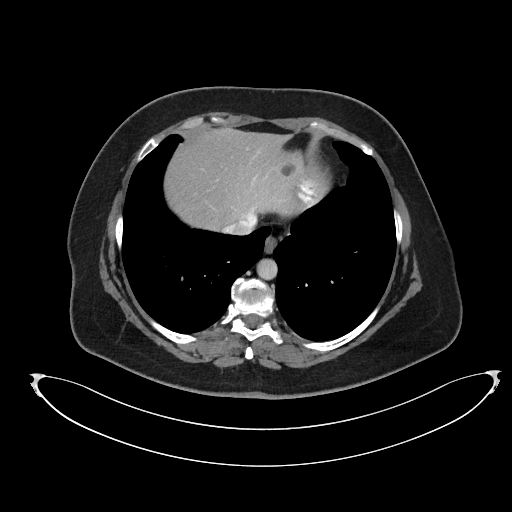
Axial slice of a contrast-enhanced CT (venous phase), soft-tissue window (W 400, L 50), mean of 3 thin slices.
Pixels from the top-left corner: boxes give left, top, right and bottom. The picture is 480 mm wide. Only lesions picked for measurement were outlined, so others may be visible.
[{"finding": "hepatic lesion", "details": "1.3 cm in long axis, averaging 15 HU", "box": "<box>281 165 294 175</box>"}]